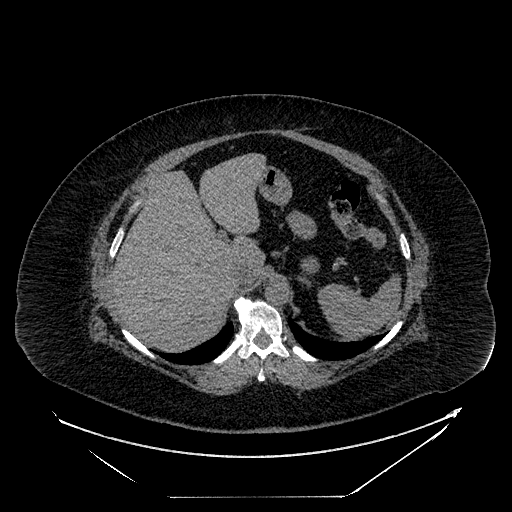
Picture 1: Axial slice of a CT, soft-tissue window (W 350, L 50).
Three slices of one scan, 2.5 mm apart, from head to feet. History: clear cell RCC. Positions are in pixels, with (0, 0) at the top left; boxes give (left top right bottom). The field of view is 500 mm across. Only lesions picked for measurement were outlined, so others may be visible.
Edge of the left adrenal lesion: 8 × 5 mm; box (298 275 305 281).
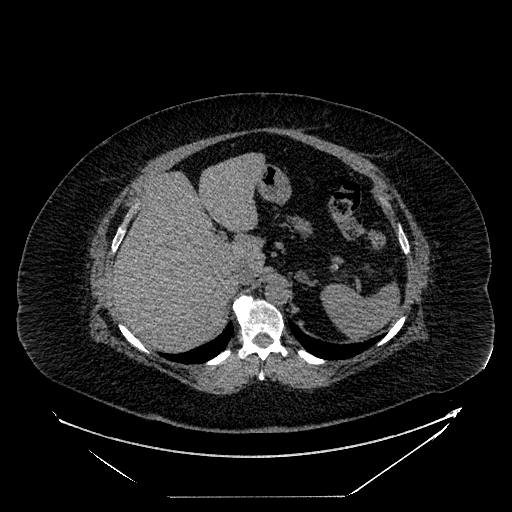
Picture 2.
Left adrenal lesion: 16 × 12 mm, mean −5 HU; box (294 271 308 282).
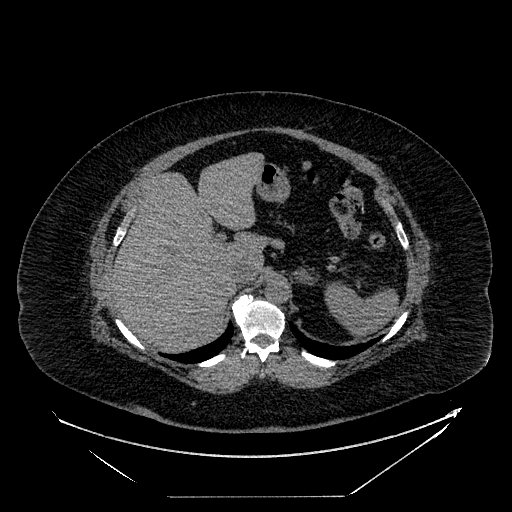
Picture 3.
The picture shows a left adrenal lesion, 18 × 14 mm, about 5 HU; box (294 268 311 283).